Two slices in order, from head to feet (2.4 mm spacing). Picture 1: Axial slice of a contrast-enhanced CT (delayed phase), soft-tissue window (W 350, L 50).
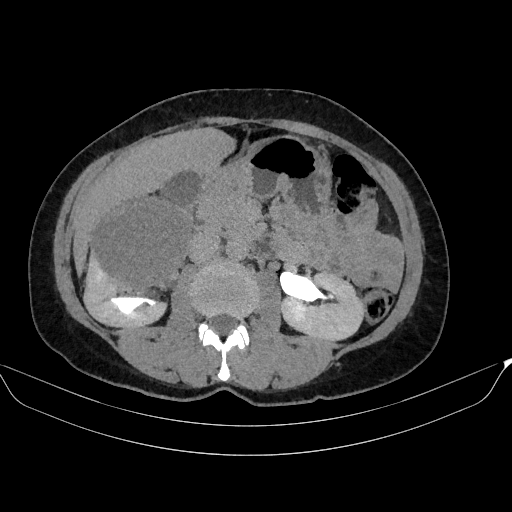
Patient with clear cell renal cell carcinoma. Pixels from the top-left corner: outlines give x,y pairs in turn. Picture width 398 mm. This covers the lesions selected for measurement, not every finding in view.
Selected for measurement:
- Right renal mass: 8.0 × 7.2 cm, averaging 40 HU; outline (132,196,148,196,181,209,190,222,191,237,182,262,167,279,137,289,124,286,104,274,92,252,90,235,94,220,110,203)
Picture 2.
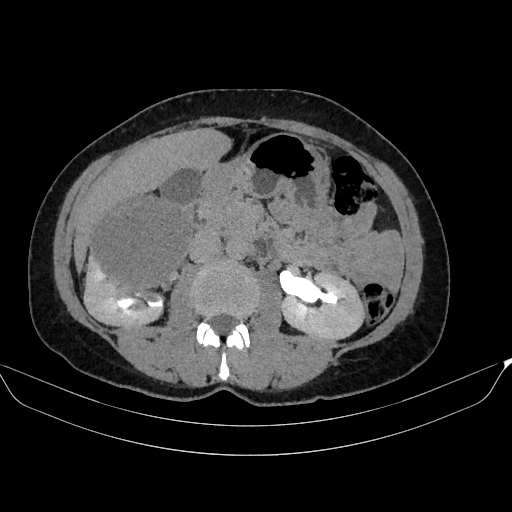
- Right renal mass: 8.2 cm in long axis, mean 40 HU; outline (134,195,151,196,180,206,189,215,193,227,189,248,176,269,162,283,141,289,126,287,104,275,95,260,90,243,90,230,99,211,117,199)